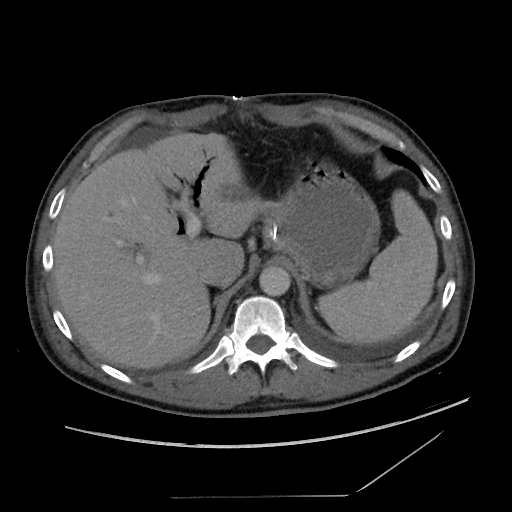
Picture 1: Axial slice of a contrast-enhanced CT, soft-tissue window (W 450, L 110).
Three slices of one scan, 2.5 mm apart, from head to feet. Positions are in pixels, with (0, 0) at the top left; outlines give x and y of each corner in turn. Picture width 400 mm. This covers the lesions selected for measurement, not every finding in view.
FINDINGS: The picture shows a mass in the liver, 3.0 cm in long axis, mean 55 HU; <outline>238 181 248 184 253 194 252 199 248 201 229 204 218 200 216 196 216 189 224 183</outline>.
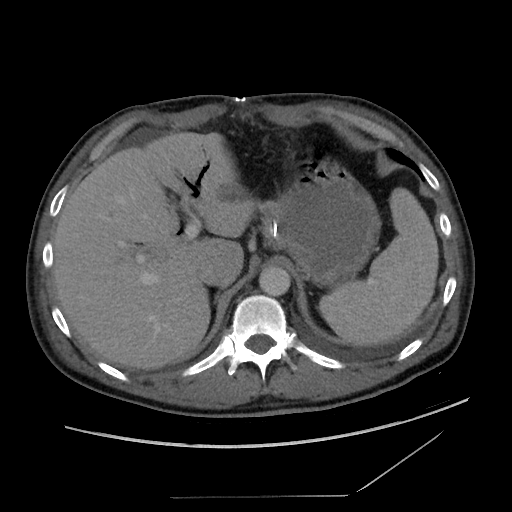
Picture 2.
FINDINGS: A mass in the liver is seen (2.8 cm in long axis, about 50 HU); <outline>235 181 242 183 248 188 250 196 248 201 243 203 227 204 217 200 215 195 215 189 217 184 221 182</outline>.
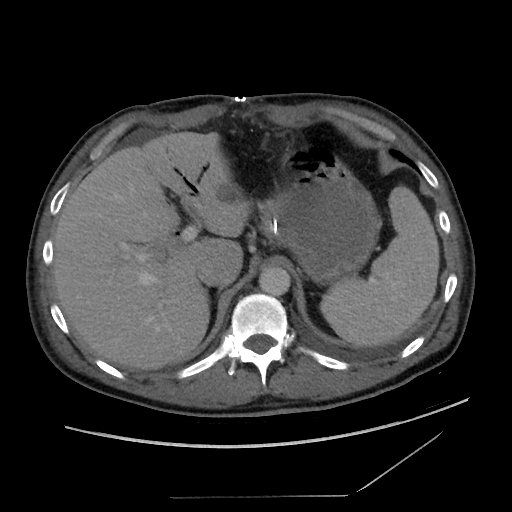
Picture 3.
FINDINGS: Mass in the liver: 2.6 × 1.8 cm, mean 45 HU; <outline>222 182 230 182 237 184 243 191 246 198 244 202 237 205 229 205 221 203 216 200 214 195 214 189 216 185</outline>.